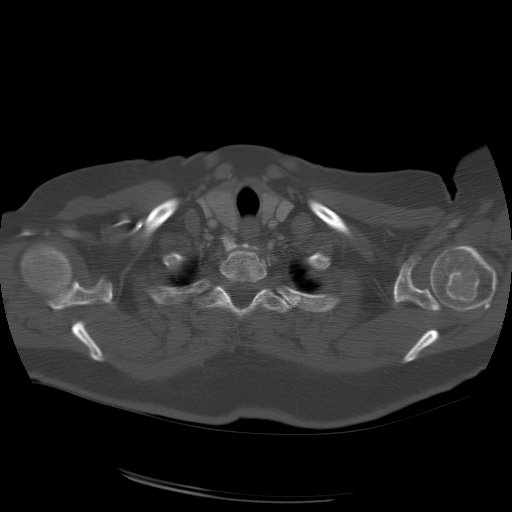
Picture 1: CT, axial slice, bone window (W 1800, L 400), mean of 3 thin slices.
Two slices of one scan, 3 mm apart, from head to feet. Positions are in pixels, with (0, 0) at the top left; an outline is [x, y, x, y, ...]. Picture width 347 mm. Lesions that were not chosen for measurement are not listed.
- Lesion in the left humerus: 24 × 24 mm; outline [469, 268, 472, 268, 477, 276, 477, 294, 476, 298, 468, 300, 463, 300, 449, 296, 448, 289, 451, 272, 455, 270, 462, 272]
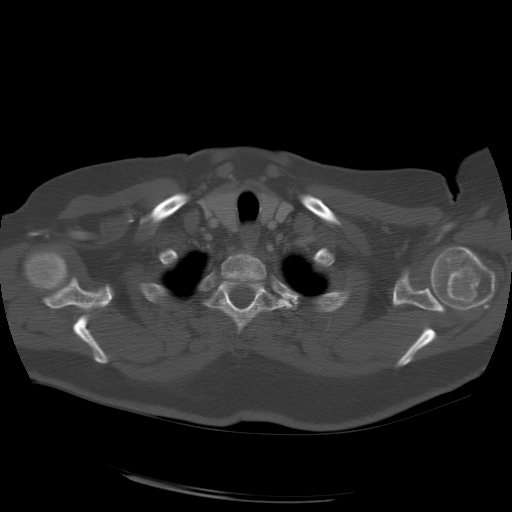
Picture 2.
- Lesion in the left humerus: 23 mm in long axis; outline [470, 270, 475, 277, 474, 298, 467, 300, 452, 298, 450, 294, 451, 274, 454, 272]